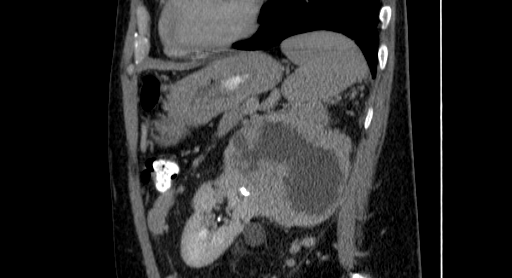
Sagittal reformat of a contrast-enhanced CT (delayed phase), soft-tissue window (W 400, L 90).
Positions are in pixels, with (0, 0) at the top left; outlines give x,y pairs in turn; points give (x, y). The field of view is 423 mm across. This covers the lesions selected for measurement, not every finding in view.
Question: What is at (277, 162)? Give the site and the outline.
Answer: Mass in the left kidney, 11.1 cm in long axis, about 50 HU; outline (326,99,330,128,343,133,351,144,348,174,333,212,313,226,286,225,255,212,248,198,224,174,224,156,229,139,242,123,280,110,283,104).
Tissue diagnosis of the mass in the left kidney: clear cell RCC.